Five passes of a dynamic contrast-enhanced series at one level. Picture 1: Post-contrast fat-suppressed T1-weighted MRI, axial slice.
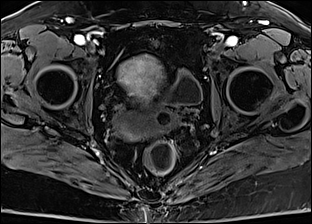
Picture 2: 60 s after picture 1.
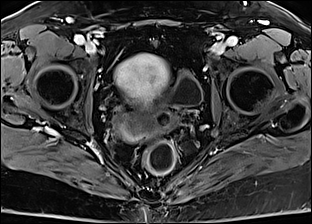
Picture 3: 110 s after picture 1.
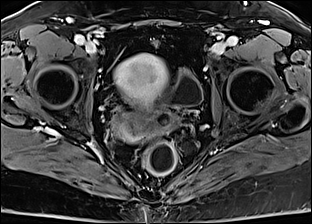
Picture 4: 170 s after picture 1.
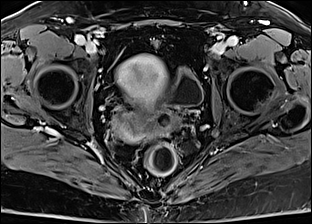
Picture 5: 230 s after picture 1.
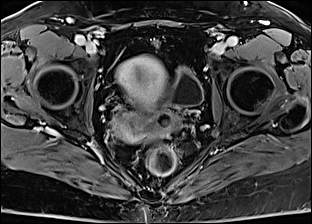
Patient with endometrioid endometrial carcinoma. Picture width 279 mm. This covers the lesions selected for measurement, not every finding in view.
FINDINGS: Uterus: 53 mm in long axis.
Compared with picture 1, the uterus has a signal of 1.5× on picture 2, 1.4× on picture 3, 1.4× on picture 4 and 1.4× on picture 5.